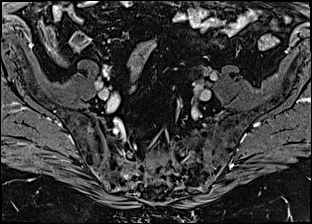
Picture 1: Post-contrast fat-suppressed T1-weighted MRI, axial slice.
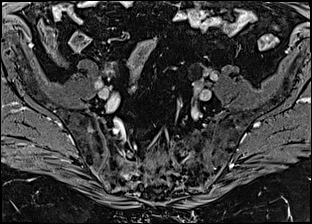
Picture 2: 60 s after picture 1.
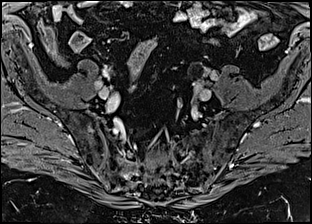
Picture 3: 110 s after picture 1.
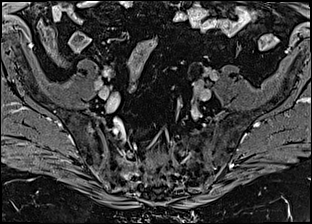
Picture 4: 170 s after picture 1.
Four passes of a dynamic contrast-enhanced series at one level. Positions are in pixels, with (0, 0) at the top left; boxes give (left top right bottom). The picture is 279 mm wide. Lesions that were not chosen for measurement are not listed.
[{"finding": "region outlined as a left pelvic lymph node", "box": "(187 62 203 79)"}]